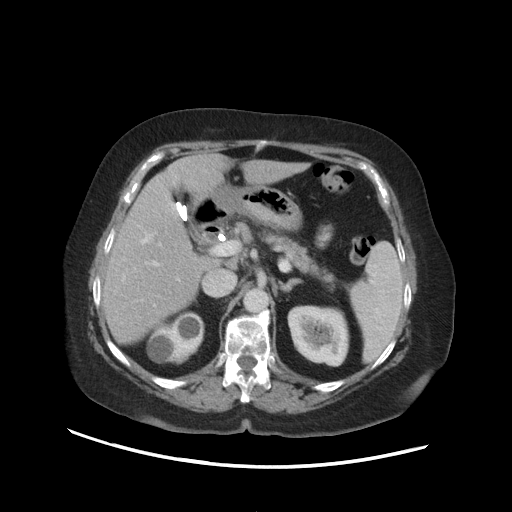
Picture 1: Contrast-enhanced CT, axial slice, soft-tissue window.
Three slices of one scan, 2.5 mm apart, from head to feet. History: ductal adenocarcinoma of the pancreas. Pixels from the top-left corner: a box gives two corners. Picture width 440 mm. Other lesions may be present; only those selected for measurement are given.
FINDINGS: The picture shows a retroperitoneal lymph node, 12 × 8 mm; box x1=225 y1=258 x2=237 y2=269.
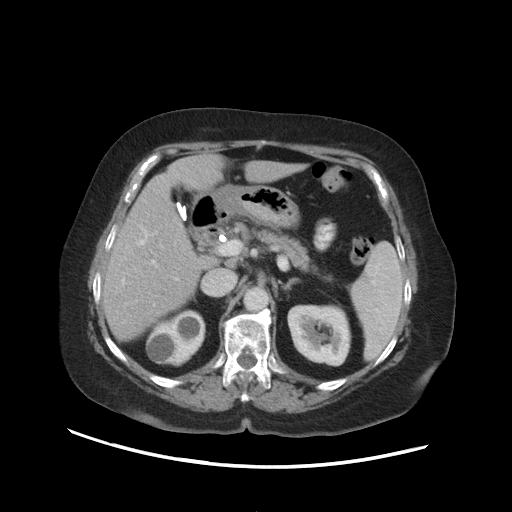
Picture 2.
FINDINGS: The picture shows a retroperitoneal lymph node, 12 × 10 mm; box x1=225 y1=258 x2=237 y2=268.
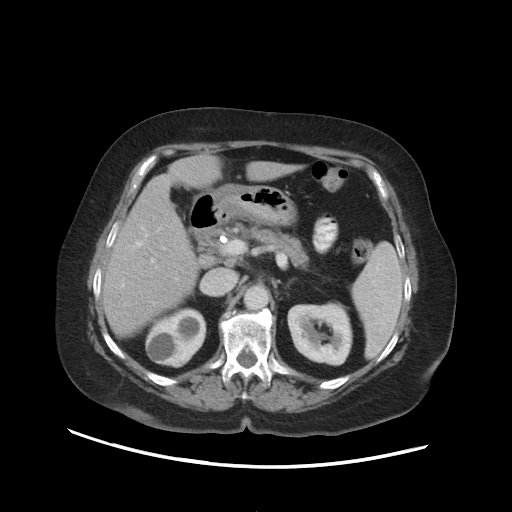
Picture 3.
FINDINGS: Edge of the retroperitoneal lymph node: 8 mm in short axis; box x1=225 y1=258 x2=236 y2=266.